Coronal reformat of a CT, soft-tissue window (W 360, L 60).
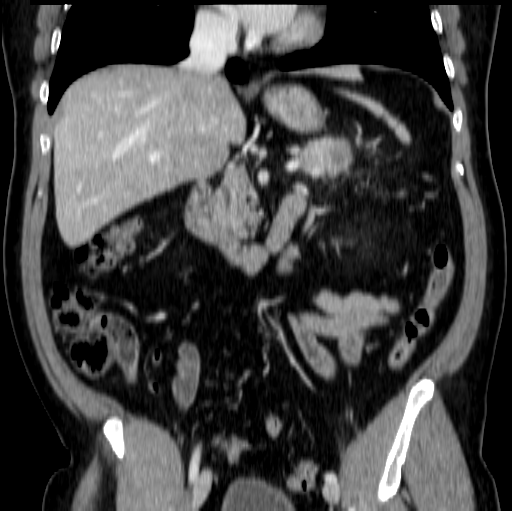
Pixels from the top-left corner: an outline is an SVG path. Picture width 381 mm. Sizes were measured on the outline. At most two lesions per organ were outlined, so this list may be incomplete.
Mass in the pancreas: 3.5 × 2.5 cm, mean 85 HU; outline M327 134H340L349 138L351 149L348 153L350 159L345 170H331L327 162L330 158L321 150H308V142L319 140Z.